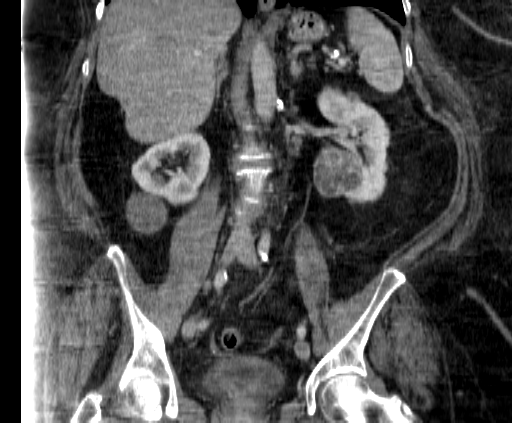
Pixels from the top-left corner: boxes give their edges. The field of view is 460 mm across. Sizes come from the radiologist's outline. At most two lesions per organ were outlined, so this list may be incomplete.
A right renal mass is seen (42 mm in long axis, about 55 HU); box (left=126, top=192, right=167, bottom=233). The picture shows the edge of the lesion in the right adrenal gland, 11 × 9 mm; box (left=214, top=56, right=224, bottom=66). Tumor in the left kidney: 50 mm in long axis, averaging 65 HU; box (left=313, top=147, right=363, bottom=197).
Tissue diagnosis of the tumor in the left kidney: clear cell renal cell carcinoma.
Coronal reformat of a contrast-enhanced CT, soft-tissue window (W 400, L 90).